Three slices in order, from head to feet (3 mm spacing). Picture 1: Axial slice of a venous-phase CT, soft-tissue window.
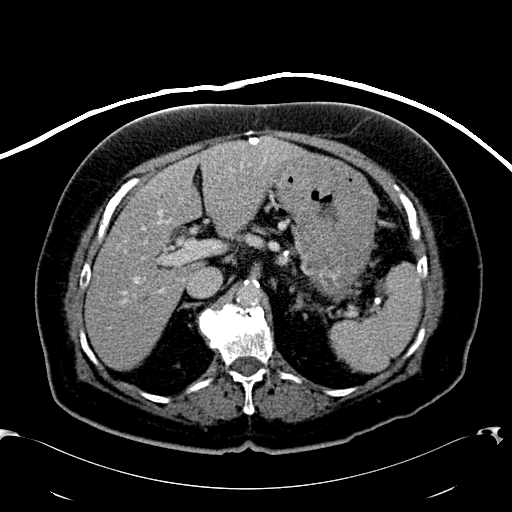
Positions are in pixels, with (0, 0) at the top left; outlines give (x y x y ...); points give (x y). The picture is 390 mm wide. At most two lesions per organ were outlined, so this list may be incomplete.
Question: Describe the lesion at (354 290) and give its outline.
Answer: Outer part of the tumor in the tail of the pancreas, 2.2 cm in long axis; outline (345 286 350 286 359 289 361 293 359 295 347 295 344 298 337 301 333 300 333 296 335 291 339 288).
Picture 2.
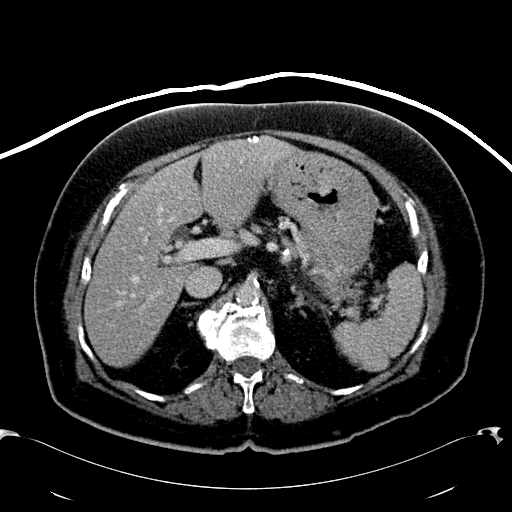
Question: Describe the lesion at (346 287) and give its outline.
Answer: Outer part of the tumor in the tail of the pancreas, 3.1 × 1.8 cm; outline (355 277 365 282 367 291 363 297 357 299 346 298 337 305 330 302 328 296 329 291 340 280).
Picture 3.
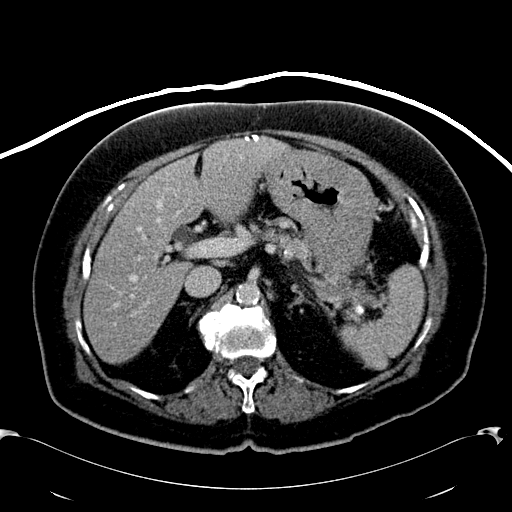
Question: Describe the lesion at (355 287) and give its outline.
Answer: Tumor in the tail of the pancreas, 3.7 × 1.8 cm; outline (345 275 350 276 355 283 364 282 368 284 371 288 371 295 367 301 355 303 340 296 328 296 324 292 324 287 337 276).
Tissue diagnosis of the tumor in the tail of the pancreas: pancreatic ductal adenocarcinoma.